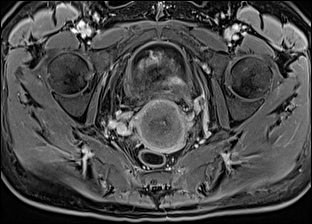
Post-contrast fat-suppressed T1-weighted MRI, oblique axial slice.
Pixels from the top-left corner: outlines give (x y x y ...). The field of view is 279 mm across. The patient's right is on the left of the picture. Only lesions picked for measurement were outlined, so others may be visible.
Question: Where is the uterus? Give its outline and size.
Answer: Outline (162 99 175 103 180 113 185 130 184 144 181 149 173 152 160 152 150 148 141 139 135 121 141 107 147 103), 51 × 43 mm.